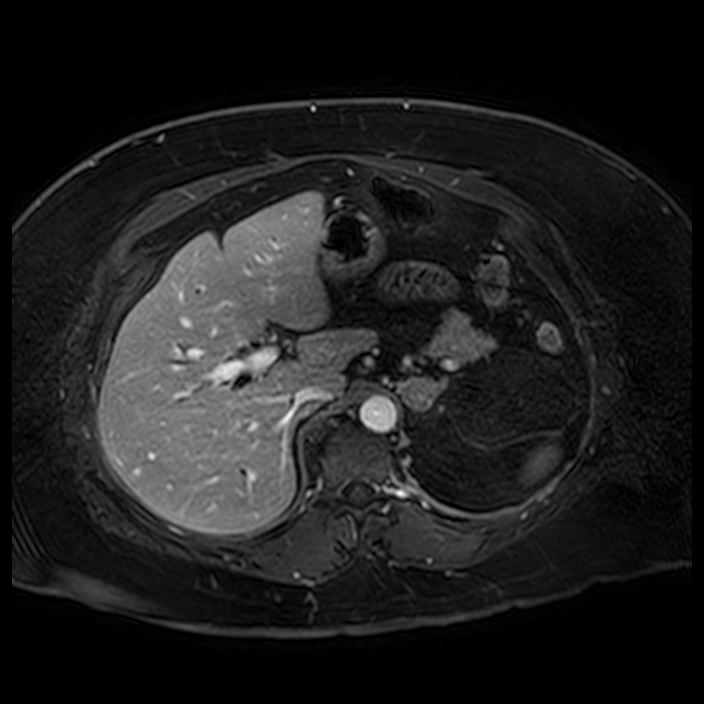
Picture 1: Axial slice of a post-contrast fat-suppressed T1-weighted MRI.
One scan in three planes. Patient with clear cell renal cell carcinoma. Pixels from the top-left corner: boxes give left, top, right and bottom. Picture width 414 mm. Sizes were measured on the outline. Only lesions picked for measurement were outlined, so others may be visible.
FINDINGS: Left adrenal lesion: 23 × 22 mm; <box>401 375 437 411</box>.
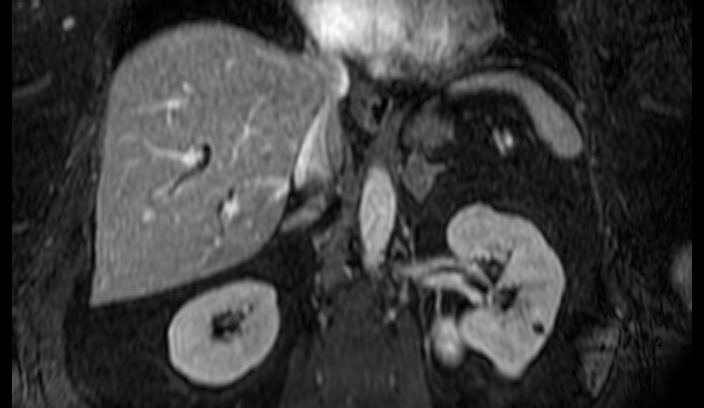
Picture 2: Post-contrast fat-suppressed T1-weighted MRI, coronal reformat.
FINDINGS:
1. A left adrenal lesion is seen (26 mm in long axis); <box>402 158 436 200</box>.
2. The picture shows the edge of the mass in the left kidney, 27 mm in long axis; <box>430 317 460 359</box>.
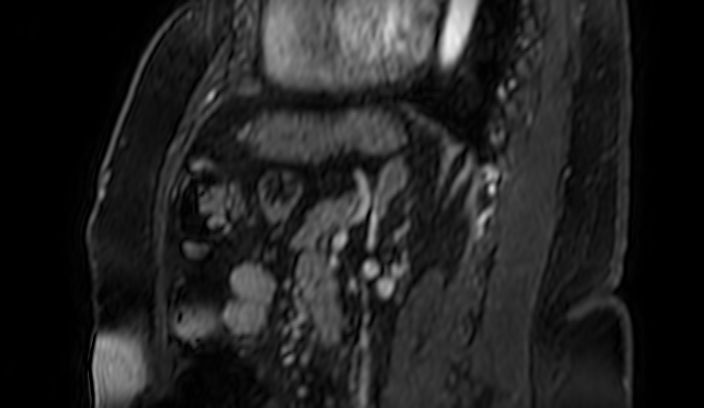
Picture 3: Sagittal reformat of a post-contrast fat-suppressed T1-weighted MRI.
FINDINGS: Left adrenal lesion: 26 mm in long axis; <box>376 158 407 198</box>.
Whole left adrenal lesion: 23 × 22 mm across and 34 mm from top to bottom; volume about 7.6 mL.